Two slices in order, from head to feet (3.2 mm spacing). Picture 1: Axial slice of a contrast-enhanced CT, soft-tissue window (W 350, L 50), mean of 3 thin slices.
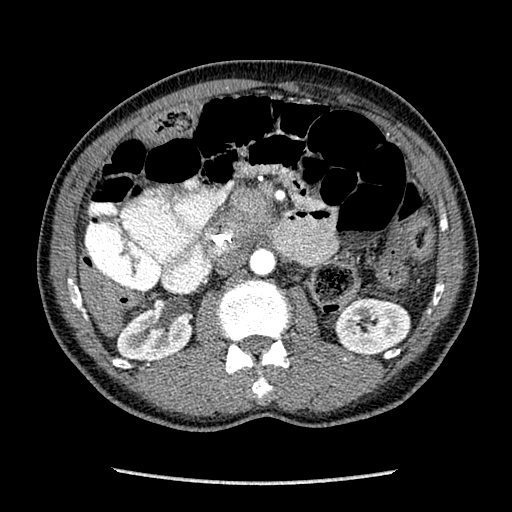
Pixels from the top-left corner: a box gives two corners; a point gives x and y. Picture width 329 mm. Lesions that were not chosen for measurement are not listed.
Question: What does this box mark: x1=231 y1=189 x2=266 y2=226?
Answer: Tumor in the pancreas, 27 mm in long axis, averaging 95 HU.
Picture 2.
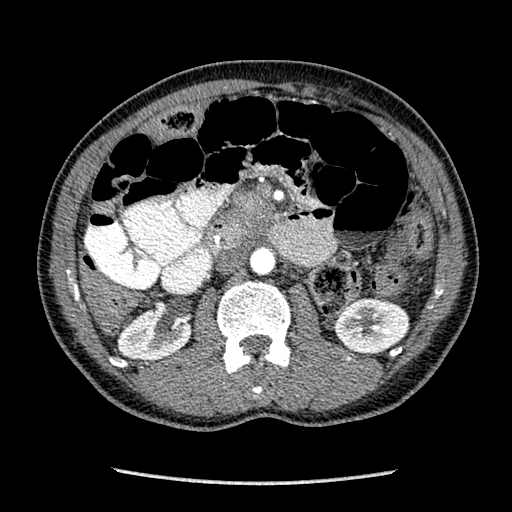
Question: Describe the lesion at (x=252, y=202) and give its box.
Answer: Outer part of the tumor in the pancreas, 22 mm in long axis; box x1=234 y1=192 x2=264 y2=221.